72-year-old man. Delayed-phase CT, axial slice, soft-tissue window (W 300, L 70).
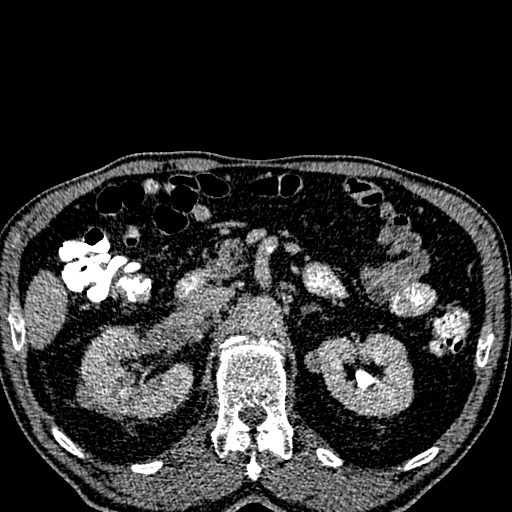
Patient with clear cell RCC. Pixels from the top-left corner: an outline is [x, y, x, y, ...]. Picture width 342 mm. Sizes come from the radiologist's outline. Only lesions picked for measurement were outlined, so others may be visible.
[{"finding": "outlined region in the right kidney", "details": "7.8 cm in long axis", "outline": "[181, 317, 187, 320, 187, 333, 170, 349, 161, 352, 148, 351, 119, 360, 120, 367, 133, 378, 144, 382, 158, 380, 164, 383, 165, 395, 158, 408, 135, 412, 120, 402, 107, 401, 98, 396, 91, 369, 96, 349, 106, 333, 124, 327, 146, 335, 165, 318]"}]